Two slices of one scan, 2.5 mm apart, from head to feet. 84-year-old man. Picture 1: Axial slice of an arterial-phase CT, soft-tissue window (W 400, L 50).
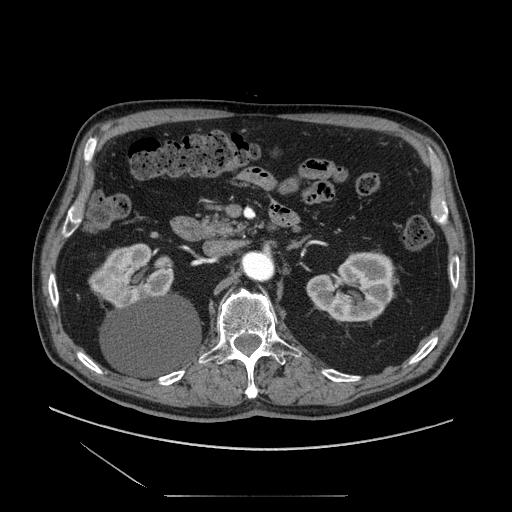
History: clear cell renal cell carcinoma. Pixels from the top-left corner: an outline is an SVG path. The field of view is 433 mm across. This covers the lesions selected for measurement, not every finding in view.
Measured lesion:
- Edge of the right renal mass: 3.0 × 2.5 cm; outline M99 267H107L116 271L122 275L123 280L116 291L105 296H99L94 293L88 282L90 274Z
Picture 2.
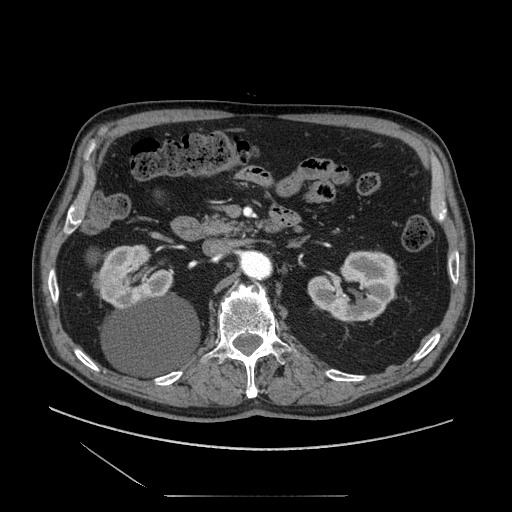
- Edge of the right renal mass: 2.3 × 1.5 cm; outline M95 272L109 273L113 275L117 280L115 285L103 289H98L93 287L91 281V277L92 273Z